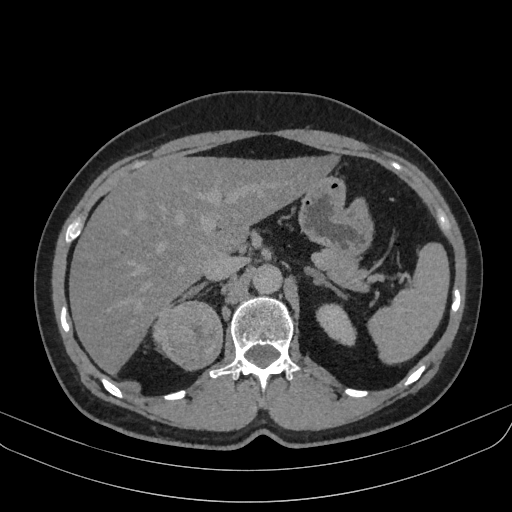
Picture 1: Contrast-enhanced CT (delayed phase), axial slice, soft-tissue window.
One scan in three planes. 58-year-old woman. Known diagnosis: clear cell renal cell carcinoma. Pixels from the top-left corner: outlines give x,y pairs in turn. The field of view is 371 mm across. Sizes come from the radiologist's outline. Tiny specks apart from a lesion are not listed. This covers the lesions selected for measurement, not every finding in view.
- Mass in the right kidney (no. 1): 51 × 46 mm; outline (199,301,209,305,216,312,222,328,222,342,218,354,212,361,201,368,188,370,174,362,163,351,160,326,163,316,169,309,184,302)
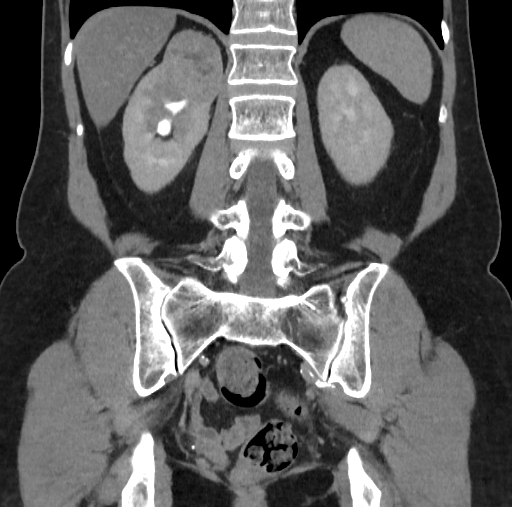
Picture 2: Coronal reformat of a delayed-phase CT, soft-tissue window.
- Edge of the mass in the right kidney (no. 2): 15 × 12 mm; outline (180,114,189,118,189,124,186,128,180,129,179,131,178,129,173,128,169,121,174,116)
- Mass in the right kidney (no. 1): 58 × 46 mm; outline (182,30,197,31,211,38,218,46,222,61,220,81,215,97,208,105,199,105,175,97,162,83,161,66,167,45,173,35)
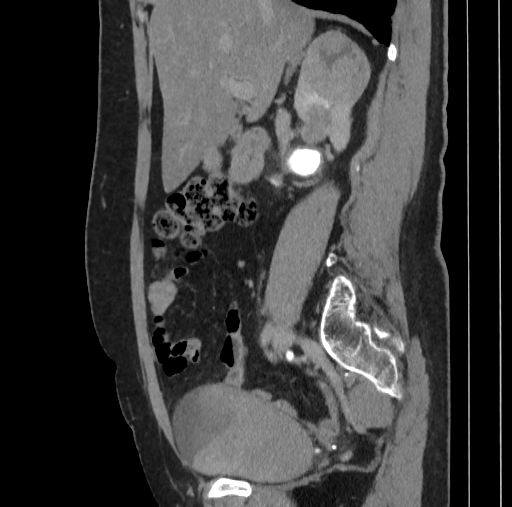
Picture 3: Sagittal reformat of a delayed-phase CT, soft-tissue window.
- Mass in the right kidney (no. 2): 34 mm in long axis; outline (311,99,315,99,320,101,331,115,329,122,331,129,322,140,311,145,303,140,298,131,292,129,305,122,303,117,304,109)
- Mass in the right kidney (no. 1): 57 × 49 mm; outline (328,30,338,30,353,40,363,50,369,65,366,85,359,97,349,105,330,102,320,97,302,77,301,67,308,46,315,38)
Over the whole scan the mass in the right kidney (no. 1) measures 51 × 46 mm across and 55 mm from top to bottom, about 62 mL.